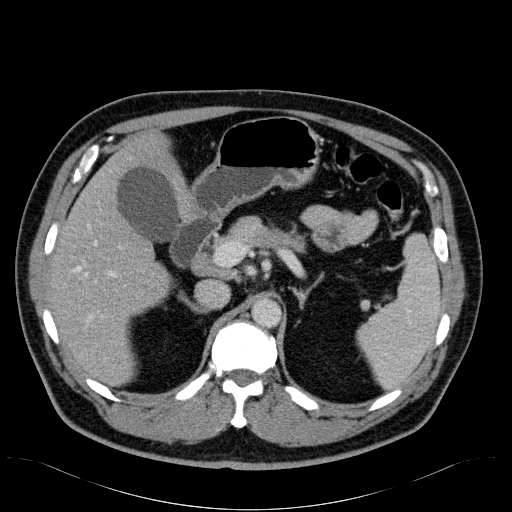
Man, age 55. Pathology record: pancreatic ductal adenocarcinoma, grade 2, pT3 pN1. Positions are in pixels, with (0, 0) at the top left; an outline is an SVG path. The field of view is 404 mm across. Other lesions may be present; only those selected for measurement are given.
Measured lesion: The picture shows a tumor in the body of the pancreas, 4.3 cm in long axis; outline M261 228H274L298 238H305L306 241L300 251L291 247H252L256 232Z.
Contrast-enhanced CT, axial slice, soft-tissue window.